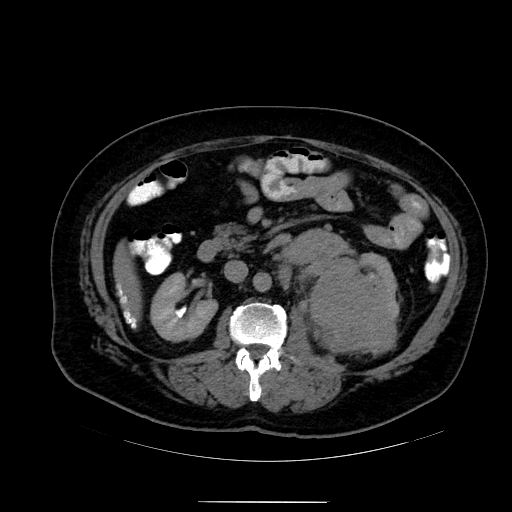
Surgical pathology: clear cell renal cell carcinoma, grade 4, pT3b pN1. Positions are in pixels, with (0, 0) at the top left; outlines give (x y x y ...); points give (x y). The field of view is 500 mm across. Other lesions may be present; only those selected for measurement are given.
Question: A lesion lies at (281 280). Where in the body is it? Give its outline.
Answer: Para-aortic lymph node, 15 mm in short axis, averaging 50 HU; outline (281 264 289 265 292 272 288 282 284 284 279 283 278 268).
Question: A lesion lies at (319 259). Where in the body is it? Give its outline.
Answer: Venous tumor thrombus, 70 × 45 mm, mean 65 HU; outline (313 228 335 233 349 241 351 248 349 252 340 253 324 268 304 281 298 278 307 268 307 264 286 261 281 257 282 248 297 235).
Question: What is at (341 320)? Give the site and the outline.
Answer: Mass in the left kidney, 104 × 92 mm, about 65 HU; outline (353 259 366 276 391 283 398 307 397 335 393 349 376 353 364 350 336 352 316 342 310 317 310 295 322 272 334 261).
Contrast-enhanced CT (delayed phase), axial slice, soft-tissue window (W 400, L 90).